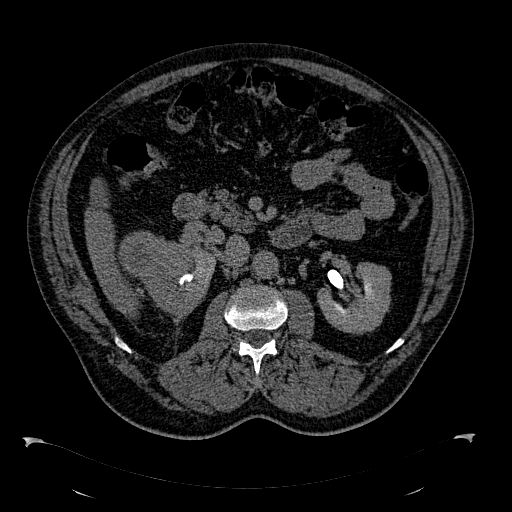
Picture 1: Contrast-enhanced CT (delayed phase), axial slice, soft-tissue window (W 450, L 110).
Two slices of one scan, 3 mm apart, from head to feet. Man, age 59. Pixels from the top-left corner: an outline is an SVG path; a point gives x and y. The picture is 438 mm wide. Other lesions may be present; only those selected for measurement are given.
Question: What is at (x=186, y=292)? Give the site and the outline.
Answer: Tumor in the right kidney, 8.6 cm in long axis, mean 65 HU; outline M144 230L162 240L199 247L213 256L215 267L207 288L187 314L174 316L160 309L143 282L123 269L119 259L120 245L127 233Z.
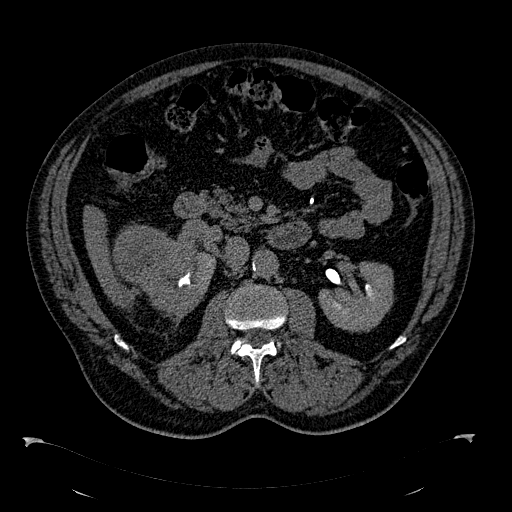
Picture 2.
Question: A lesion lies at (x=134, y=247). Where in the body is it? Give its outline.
Answer: Tumor in the right kidney, 9.2 cm in long axis, about 60 HU; outline M132 224L147 225L213 255L215 264L208 285L192 310L174 314L160 309L137 282L119 273L114 262L113 246L121 228Z.
The tumor in the right kidney proved to be renal cell carcinoma of the clear cell type.